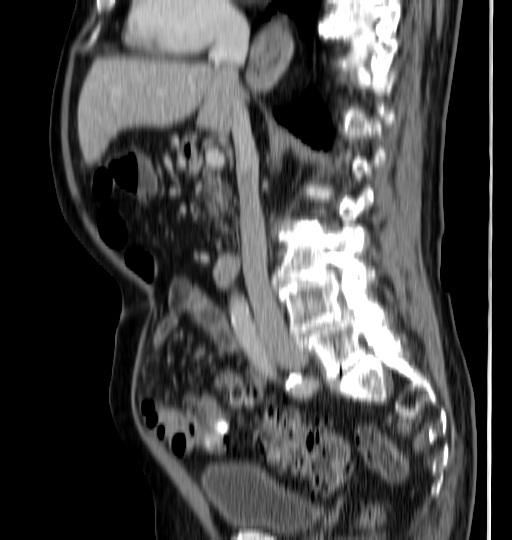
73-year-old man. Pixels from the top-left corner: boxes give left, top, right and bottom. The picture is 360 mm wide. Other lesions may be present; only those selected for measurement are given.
A pancreatic mass is seen (30 × 18 mm); <box>206 171 231 212</box>.
Tissue diagnosis of the pancreatic mass: ductal adenocarcinoma of the pancreas.
Sagittal reformat of a venous-phase CT, soft-tissue window (W 360, L 60).